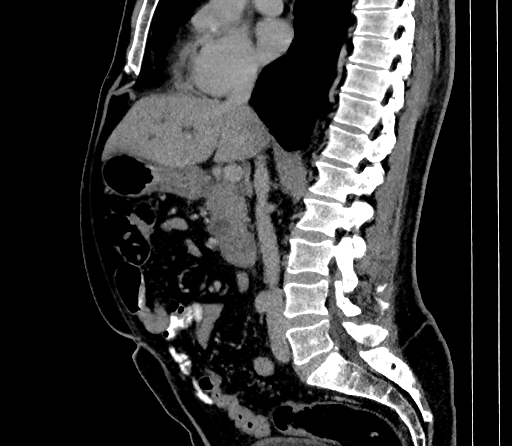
TECHNIQUE: Sagittal reformat of a contrast-enhanced CT, soft-tissue window (W 300, L 70).
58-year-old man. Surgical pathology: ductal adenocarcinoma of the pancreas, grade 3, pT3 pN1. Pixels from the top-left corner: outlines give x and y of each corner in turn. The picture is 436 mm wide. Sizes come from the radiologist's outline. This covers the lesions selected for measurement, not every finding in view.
FINDINGS: A pancreatic head mass is seen (22 mm in long axis, mean 25 HU); <outline>213 216 222 217 229 221 233 229 225 231 214 229 209 226 210 219</outline>.